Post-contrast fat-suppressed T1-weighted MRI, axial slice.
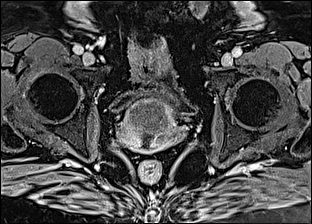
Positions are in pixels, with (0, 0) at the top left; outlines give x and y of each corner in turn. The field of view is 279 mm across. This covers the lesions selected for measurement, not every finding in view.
[{"finding": "uterus", "details": "62 × 50 mm", "outline": "<outline>149 97 166 103 176 124 187 126 188 132 182 141 150 153 136 152 122 143 119 135 120 125 129 106</outline>"}]